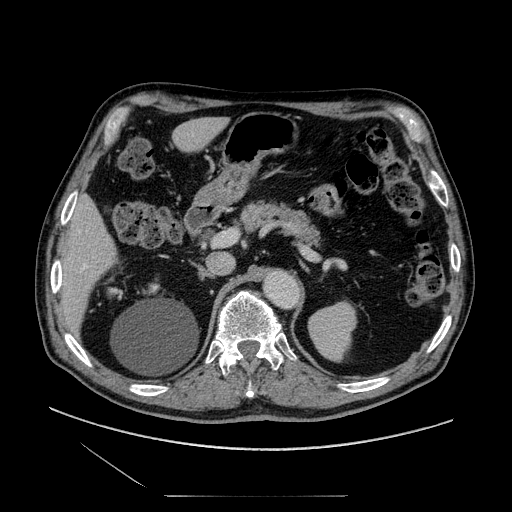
Picture 1: Axial slice of a venous-phase CT, soft-tissue window (W 350, L 50).
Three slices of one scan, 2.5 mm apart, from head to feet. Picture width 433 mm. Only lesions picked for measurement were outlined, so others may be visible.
FINDINGS: The edge of the mass in the right kidney is seen (15 × 9 mm).
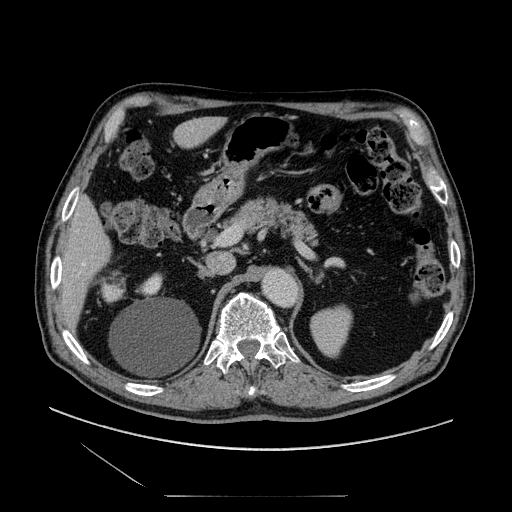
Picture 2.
FINDINGS: Outer part of the mass in the right kidney: 29 × 22 mm.
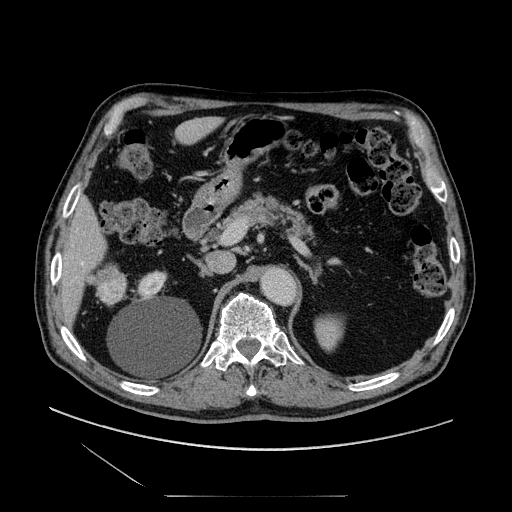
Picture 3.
FINDINGS: Mass in the right kidney: 36 mm in long axis, about 85 HU.
IMPRESSION: Pathology of the mass in the right kidney: renal cell carcinoma of the clear cell type.